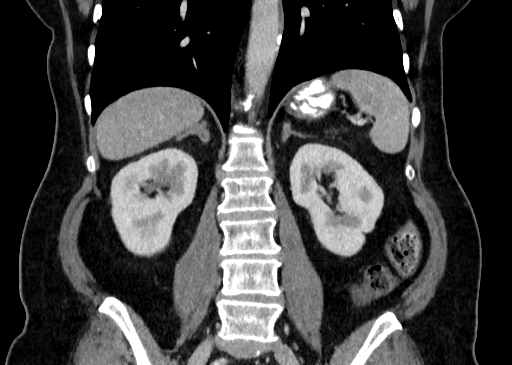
Coronal reformat of a venous-phase CT, soft-tissue window (W 360, L 60).
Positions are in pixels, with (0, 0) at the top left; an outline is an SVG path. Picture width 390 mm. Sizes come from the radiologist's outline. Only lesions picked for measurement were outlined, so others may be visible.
- Mass in the right adrenal gland: 21 × 15 mm; outline M201 122H206L207 124L205 128L209 137L208 142H205L194 135L182 133L191 127L200 125Z